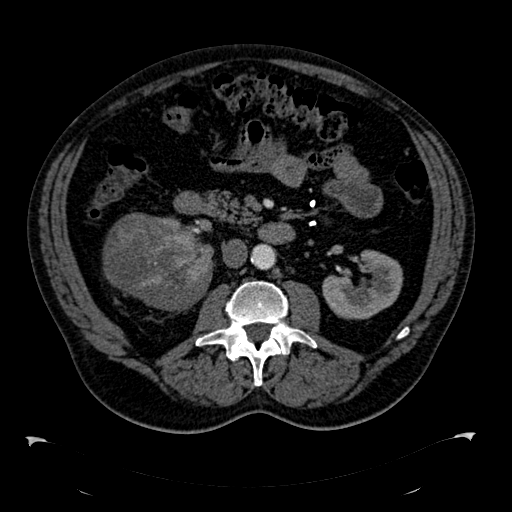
Picture 1: Contrast-enhanced CT, axial slice, soft-tissue window (W 450, L 110), mean of 3 thin slices. 441 mm wide.
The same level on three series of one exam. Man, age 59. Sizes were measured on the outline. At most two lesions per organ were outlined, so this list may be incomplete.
A tumor in the right kidney is seen (9.9 × 7.6 cm, averaging 45 HU).
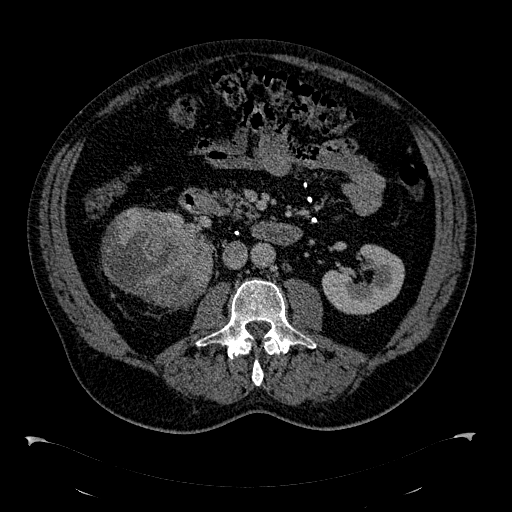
Picture 2: Axial slice of a contrast-enhanced CT, soft-tissue window (W 450, L 110). 441 mm wide.
The picture shows a tumor in the right kidney, 9.9 cm in long axis, mean 55 HU.
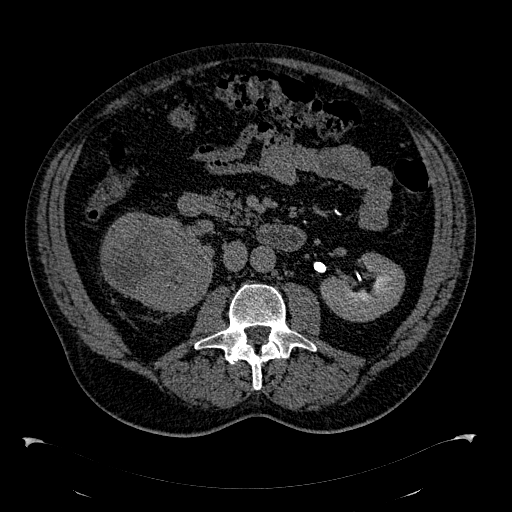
Picture 3: Contrast-enhanced CT (delayed phase), axial slice, soft-tissue window (W 450, L 110). 438 mm wide.
The picture shows a tumor in the right kidney, 9.8 cm in long axis, averaging 45 HU.
Mean attenuation of the tumor in the right kidney: 45 HU on picture 1, 55 HU on picture 2 and 45 HU on picture 3 (delayed phase).
Pathology of the tumor in the right kidney: clear cell RCC.